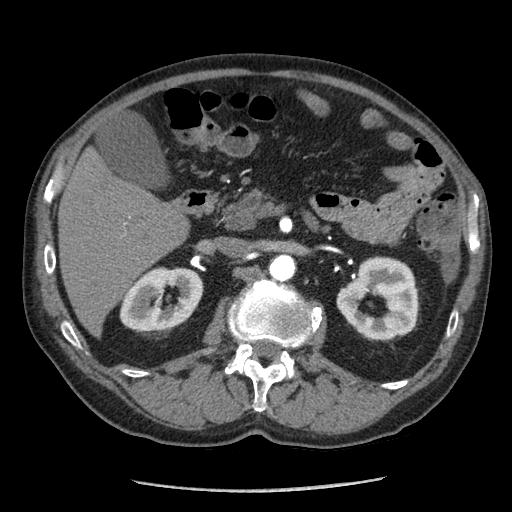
Picture 1: Contrast-enhanced CT (arterial phase), axial slice, soft-tissue window.
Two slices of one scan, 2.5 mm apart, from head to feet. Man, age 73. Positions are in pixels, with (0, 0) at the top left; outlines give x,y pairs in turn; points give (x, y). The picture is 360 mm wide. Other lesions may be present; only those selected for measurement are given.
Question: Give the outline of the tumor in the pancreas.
Answer: Outline (234,203,253,210,257,217,256,227,251,229,227,228,225,220,226,207), 26 mm in long axis.
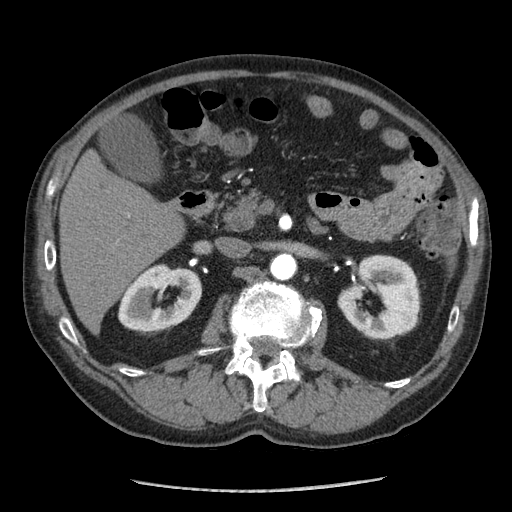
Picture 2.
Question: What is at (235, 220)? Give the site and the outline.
Answer: Tumor in the pancreas, 26 × 19 mm; outline (246,199,254,204,253,214,256,219,253,228,245,230,227,229,224,221,224,215,242,200).
Tissue diagnosis of the tumor in the pancreas: pancreatic ductal adenocarcinoma.